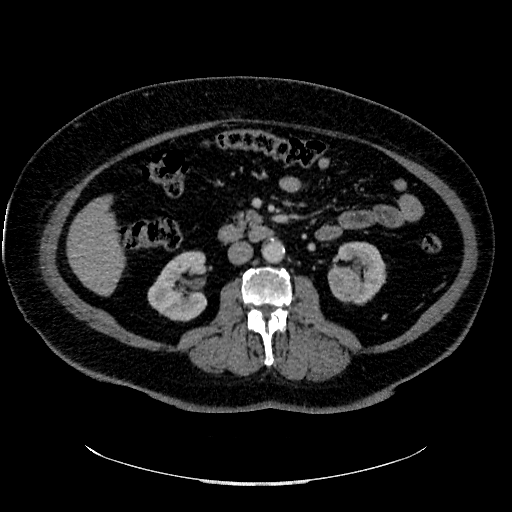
Picture 1: Axial slice of a venous-phase CT, soft-tissue window.
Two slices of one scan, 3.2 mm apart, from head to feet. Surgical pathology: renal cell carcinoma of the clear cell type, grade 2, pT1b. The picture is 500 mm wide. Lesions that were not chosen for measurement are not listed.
Left renal mass: 3.7 × 3.1 cm.
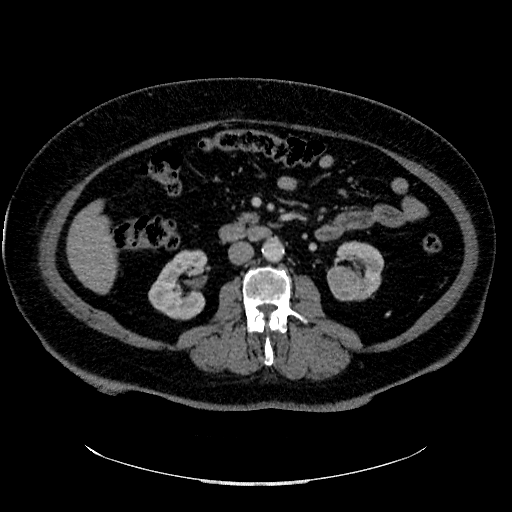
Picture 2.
The picture shows a left renal mass, 3.7 cm in long axis.